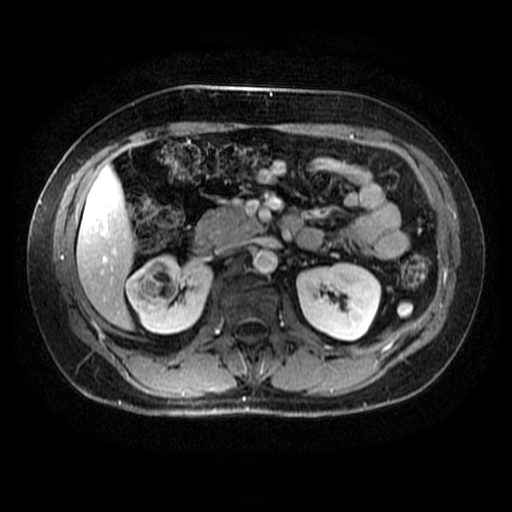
Post-contrast fat-suppressed T1-weighted MRI, axial slice.
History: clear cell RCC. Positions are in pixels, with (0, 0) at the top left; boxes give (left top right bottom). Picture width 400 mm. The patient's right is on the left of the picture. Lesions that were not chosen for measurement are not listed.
The picture shows a right renal mass, 45 × 36 mm; box (128 258 176 310).